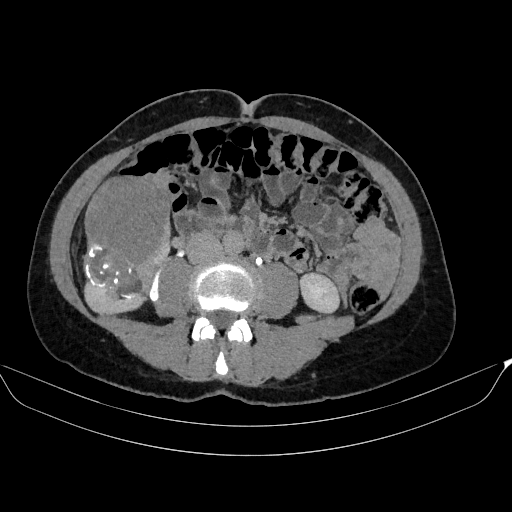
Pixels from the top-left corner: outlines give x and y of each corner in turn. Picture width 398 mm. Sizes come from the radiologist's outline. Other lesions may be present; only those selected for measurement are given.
Measured lesions: Right renal lesion: 47 × 31 mm, about 70 HU; <outline>92 241 105 245 124 257 135 270 136 276 134 283 120 287 113 291 102 289 92 284 84 267 88 242</outline>. A right renal mass is seen (71 mm in long axis, mean 40 HU); <outline>118 176 138 177 155 183 164 190 168 200 170 233 167 243 152 258 136 264 113 248 90 238 86 230 86 212 90 200 103 182</outline>.
The right renal mass proved to be clear cell RCC.
Axial slice of a delayed-phase CT, soft-tissue window (W 350, L 50).